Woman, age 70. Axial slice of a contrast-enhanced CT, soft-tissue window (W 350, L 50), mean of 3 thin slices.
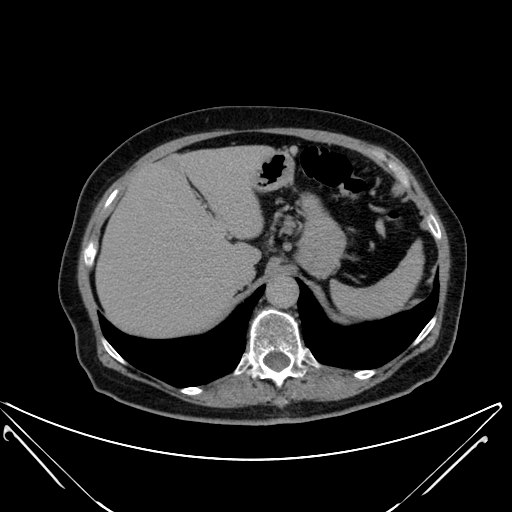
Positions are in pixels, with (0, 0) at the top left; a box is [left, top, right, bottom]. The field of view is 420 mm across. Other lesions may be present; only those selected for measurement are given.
- Perigastric lymph node: 17 × 11 mm, mean 35 HU; box [283, 216, 295, 236]